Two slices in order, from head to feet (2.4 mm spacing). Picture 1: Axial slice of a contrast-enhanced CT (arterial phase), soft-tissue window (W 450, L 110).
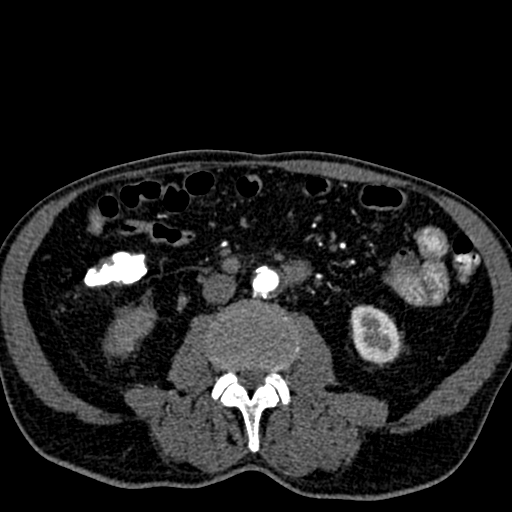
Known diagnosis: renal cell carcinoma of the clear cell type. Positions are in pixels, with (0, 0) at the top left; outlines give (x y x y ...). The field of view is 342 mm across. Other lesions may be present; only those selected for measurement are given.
The picture shows the outer part of the outlined region in the right kidney, 4.7 × 2.4 cm; outline (146 298 150 299 155 311 154 327 136 341 127 357 105 354 103 349 104 337 119 311 137 306). Para-aortic lymph node: 2.0 × 1.5 cm, averaging 60 HU; outline (293 261 305 261 309 263 311 272 307 279 297 283 289 282 283 276 283 270 285 265).
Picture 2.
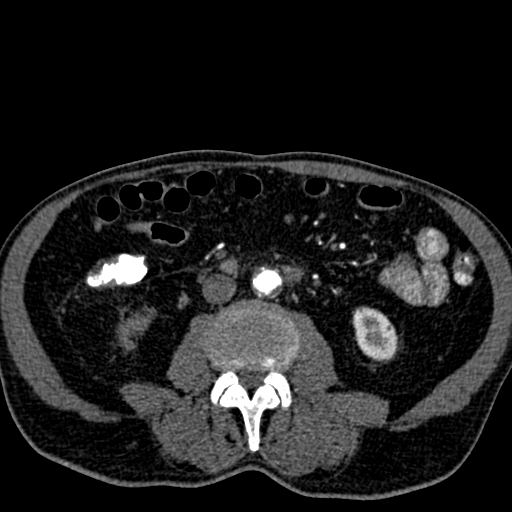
The outer part of the outlined region in the right kidney is seen (3.4 × 1.6 cm); outline (151 308 155 310 155 317 150 321 147 329 143 333 137 334 132 338 134 350 130 352 121 349 116 335 121 321 133 312). Edge of the para-aortic lymph node: 1.4 × 1.2 cm; outline (290 266 298 266 302 270 302 277 298 281 289 282 284 276 283 270).